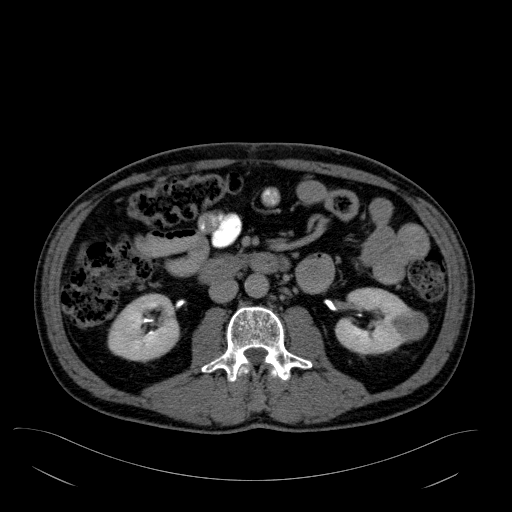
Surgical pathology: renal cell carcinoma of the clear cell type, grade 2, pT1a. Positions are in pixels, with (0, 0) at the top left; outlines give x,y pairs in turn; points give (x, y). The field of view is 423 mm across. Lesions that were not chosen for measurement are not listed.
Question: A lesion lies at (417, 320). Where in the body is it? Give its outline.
Answer: Mass in the left kidney, 31 mm in long axis; outline (414,310,422,312,427,320,426,335,416,340,402,337,392,326,392,319,394,315,404,311).
Axial slice of a contrast-enhanced CT (delayed phase), soft-tissue window.